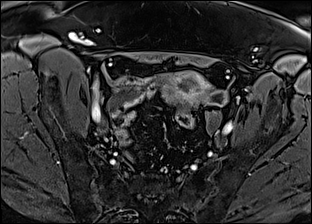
Picture 1: Oblique axial slice of a post-contrast fat-suppressed T1-weighted MRI.
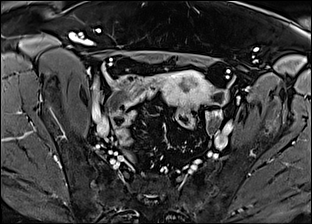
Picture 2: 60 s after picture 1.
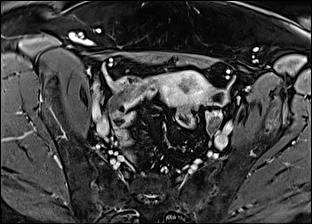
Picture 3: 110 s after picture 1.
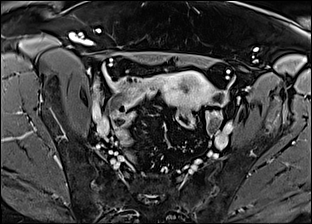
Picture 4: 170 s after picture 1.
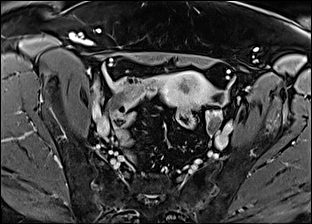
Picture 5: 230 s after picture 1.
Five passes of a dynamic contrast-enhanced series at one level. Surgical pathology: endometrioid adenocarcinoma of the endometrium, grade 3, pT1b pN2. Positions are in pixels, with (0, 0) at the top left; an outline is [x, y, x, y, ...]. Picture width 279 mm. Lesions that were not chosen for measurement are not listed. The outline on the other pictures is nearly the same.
[{"finding": "uterus with the tumor inside it", "outline": "[196, 71, 203, 75, 212, 88, 208, 99, 199, 106, 174, 107, 167, 104, 161, 94, 161, 79, 169, 74]"}]